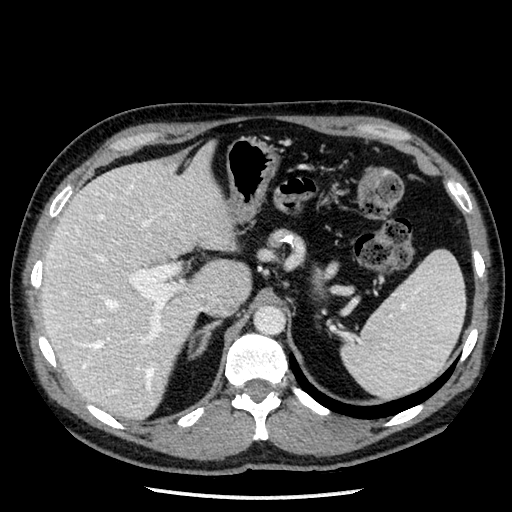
Picture 1: Contrast-enhanced CT (venous phase), axial slice, soft-tissue window.
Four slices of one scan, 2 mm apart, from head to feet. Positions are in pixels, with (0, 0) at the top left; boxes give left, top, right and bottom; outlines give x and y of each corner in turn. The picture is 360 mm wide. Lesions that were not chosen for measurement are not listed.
The picture shows the outer part of the region outlined as the pancreatic duct, <box>269 237 281 247</box>.
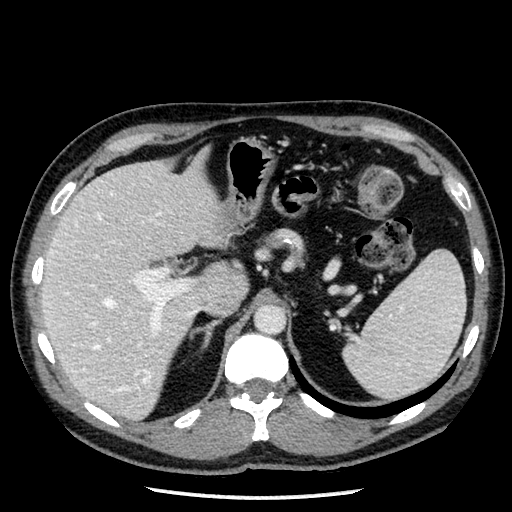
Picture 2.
The edge of the region outlined as the pancreatic duct is seen; <outline>270 235 277 235 283 238 284 242 283 245 280 246 271 247 267 246 265 242 266 237</outline>.
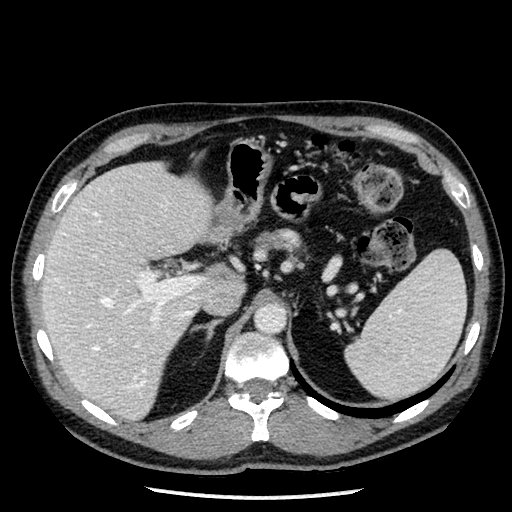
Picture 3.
Edge of the region outlined as the pancreatic duct: <outline>267 231 276 231 286 234 289 240 288 245 285 247 262 248 255 244 255 239 256 235 260 233</outline>.
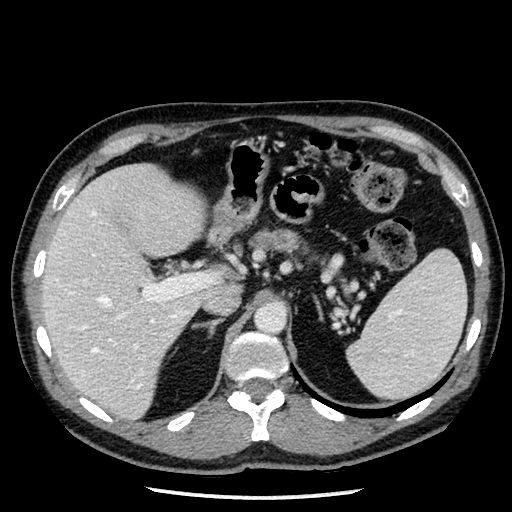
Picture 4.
Region outlined as the pancreatic duct: <outline>279 229 287 229 297 235 297 240 293 246 280 250 274 248 260 248 251 246 249 243 251 236 261 231 271 232</outline>.